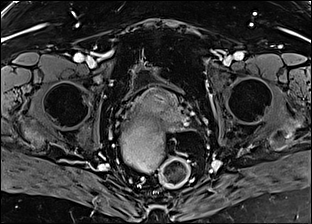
Picture 1: Post-contrast fat-suppressed T1-weighted MRI, axial slice.
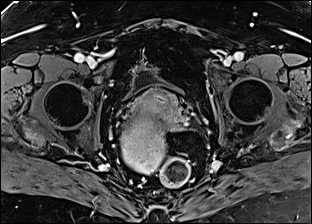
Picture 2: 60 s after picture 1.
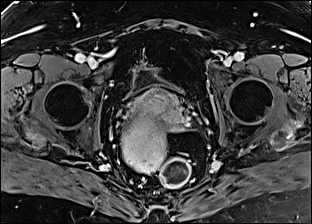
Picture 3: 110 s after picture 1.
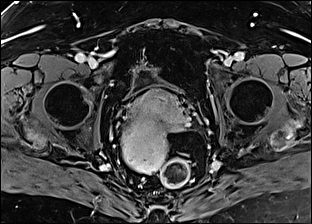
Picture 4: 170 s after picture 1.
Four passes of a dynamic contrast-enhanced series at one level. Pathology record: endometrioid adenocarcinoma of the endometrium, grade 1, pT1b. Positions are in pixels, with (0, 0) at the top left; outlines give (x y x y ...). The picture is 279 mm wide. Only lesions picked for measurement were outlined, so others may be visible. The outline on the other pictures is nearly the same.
Uterus with the tumor inside it: 77 mm in long axis; outline (160 89 174 96 175 104 163 122 167 143 166 156 158 170 149 174 135 170 125 163 121 137 139 99 147 91).